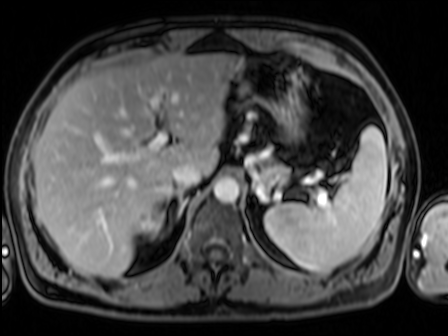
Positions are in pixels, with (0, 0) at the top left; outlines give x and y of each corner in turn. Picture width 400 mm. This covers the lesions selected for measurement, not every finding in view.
FINDINGS: The picture shows the outer part of the right renal mass, 25 × 21 mm; <outline>146 209 156 212 160 218 160 224 158 229 153 231 147 232 137 229 134 225 134 219 135 215 139 211</outline>.
Axial slice of a post-contrast fat-suppressed T1-weighted MRI.